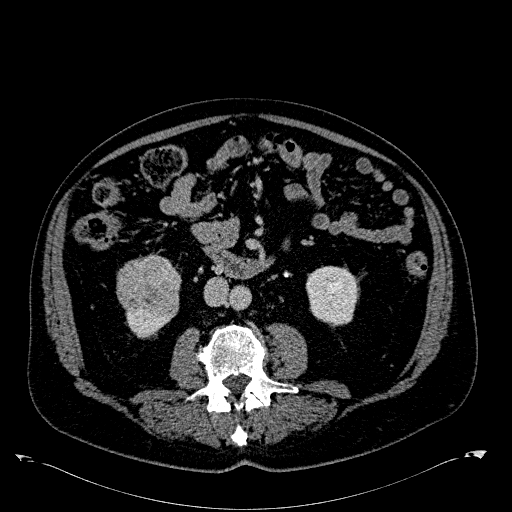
Delayed-phase CT, axial slice, soft-tissue window (W 300, L 70).
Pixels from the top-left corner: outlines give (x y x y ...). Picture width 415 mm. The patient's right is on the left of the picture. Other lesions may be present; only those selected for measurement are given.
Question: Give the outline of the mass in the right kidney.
Answer: Outline (147 255 159 255 170 262 180 282 179 307 176 314 159 317 122 306 117 294 116 277 123 264), 60 × 52 mm, mean 90 HU.
Tissue diagnosis of the mass in the right kidney: renal cell carcinoma of the clear cell type.